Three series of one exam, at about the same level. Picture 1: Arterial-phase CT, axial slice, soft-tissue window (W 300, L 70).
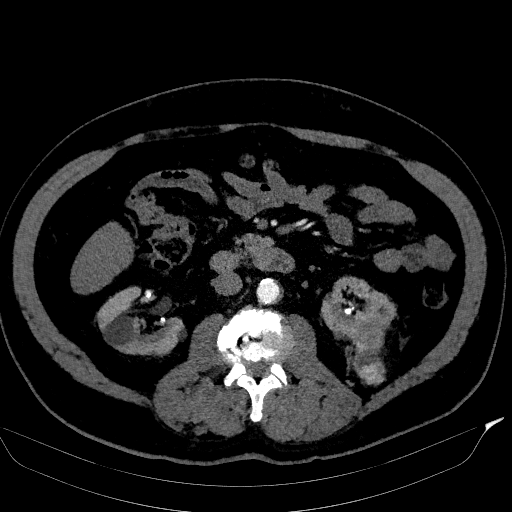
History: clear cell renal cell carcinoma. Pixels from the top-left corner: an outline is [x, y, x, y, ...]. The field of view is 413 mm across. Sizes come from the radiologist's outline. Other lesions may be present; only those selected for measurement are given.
Measured lesion:
- Mass in the left kidney: 60 × 26 mm, mean 50 HU; outline [371, 311, 382, 313, 387, 320, 380, 352, 385, 374, 376, 384, 363, 382, 353, 364, 358, 326, 363, 316]
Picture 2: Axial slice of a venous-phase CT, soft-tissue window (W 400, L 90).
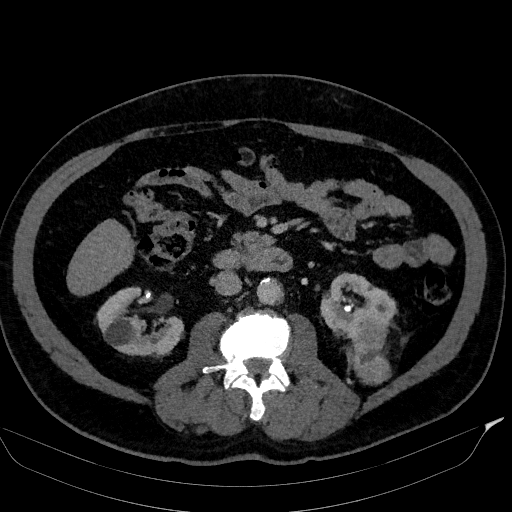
- Mass in the left kidney: 57 × 30 mm, averaging 60 HU; outline [367, 314, 381, 318, 387, 327, 381, 352, 390, 364, 391, 373, 387, 380, 374, 384, 360, 379, 350, 360, 354, 323, 360, 316]
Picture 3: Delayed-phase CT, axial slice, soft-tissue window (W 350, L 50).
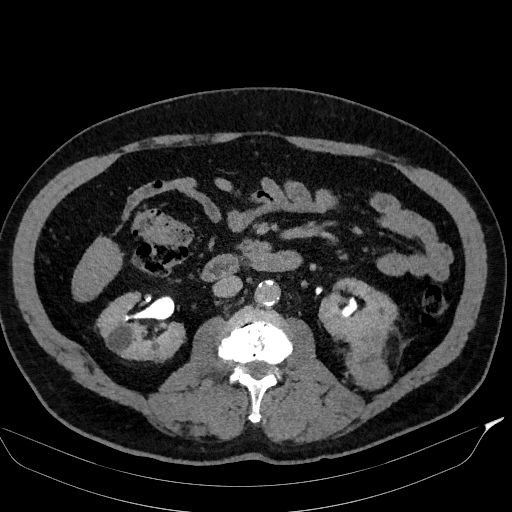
- Mass in the left kidney: 63 × 33 mm, about 45 HU; outline [371, 312, 382, 315, 387, 321, 387, 332, 380, 357, 391, 377, 387, 384, 372, 389, 362, 387, 355, 382, 346, 359, 351, 349, 347, 337, 349, 325, 359, 315]
The mass in the left kidney measures 50 HU on picture 1 (arterial phase), 60 HU on picture 2 (venous phase) and 45 HU on picture 3 (delayed phase).